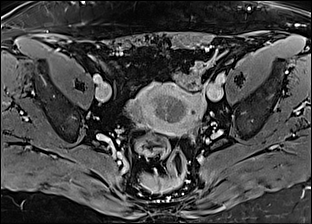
Picture 1: Post-contrast fat-suppressed T1-weighted MRI, axial slice. 279 mm wide.
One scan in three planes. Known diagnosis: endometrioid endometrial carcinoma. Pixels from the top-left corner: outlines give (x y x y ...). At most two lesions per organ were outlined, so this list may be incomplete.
The tumor-bearing uterus is seen (72 × 48 mm); outline (153 82 174 83 188 93 201 93 205 99 205 109 200 121 194 128 181 135 162 133 136 121 127 114 126 106 141 88).
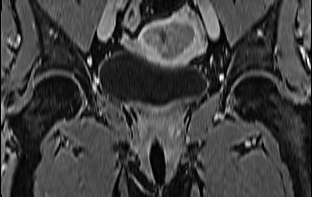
Picture 2: Coronal reformat of a post-contrast fat-suppressed T1-weighted MRI. 279 mm wide.
The picture shows the tumor-bearing uterus, 71 mm in long axis; outline (159 18 173 18 193 22 198 29 205 47 179 68 163 68 155 66 126 47 148 22).
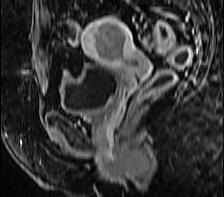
Picture 3: Post-contrast fat-suppressed T1-weighted MRI, sagittal reformat. 200 mm wide.
The picture shows the tumor-bearing uterus, 69 × 44 mm; outline (115 18 124 22 130 31 135 51 144 56 149 68 141 80 121 80 117 74 96 64 86 55 81 37 92 20).
In three dimensions the tumor-bearing uterus is 72 × 48 × 56 mm (long axis, short axis, height), with a volume near 92 mL.